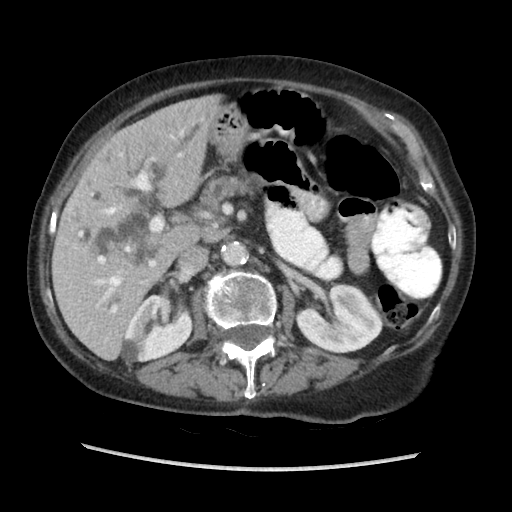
Picture 1: Contrast-enhanced CT, axial slice, soft-tissue window (W 400, L 50).
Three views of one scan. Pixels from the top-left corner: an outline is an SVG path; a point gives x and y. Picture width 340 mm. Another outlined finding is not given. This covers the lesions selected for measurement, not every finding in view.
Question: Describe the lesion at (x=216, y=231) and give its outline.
Answer: Retroperitoneal lymph node, 12 mm in short axis, mean 100 HU; outline M208 226H212L219 229L231 226L230 231L223 239L214 243L205 242L201 237V234L204 228Z.
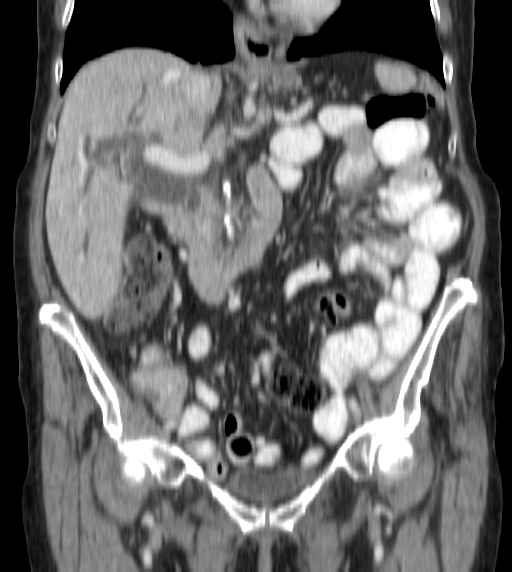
Picture 2: Coronal reformat of a contrast-enhanced CT, soft-tissue window (W 400, L 50).
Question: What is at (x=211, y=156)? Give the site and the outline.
Answer: Retroperitoneal lymph node, 26 × 18 mm, mean 95 HU; outline M221 124L225 129L223 133L226 136L225 145L227 153L224 160L222 161H209L207 160L201 144L216 125Z.
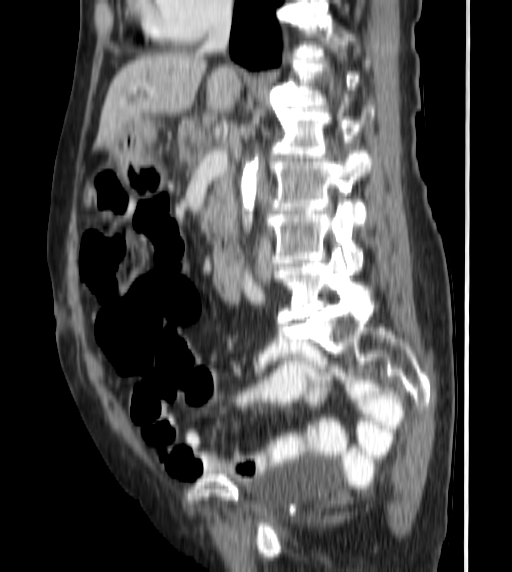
Picture 3: Sagittal reformat of a contrast-enhanced CT, soft-tissue window (W 400, L 50).
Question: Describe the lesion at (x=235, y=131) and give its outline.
Answer: Retroperitoneal lymph node, 9 mm in short axis, mean 100 HU; outline M230 124L236 125L239 133L242 152L240 160L238 161L232 160L233 151L230 149L227 138L228 125Z.
Whole retroperitoneal lymph node: 22 × 12 mm across and 25 mm from top to bottom; volume about 2.5 mL.